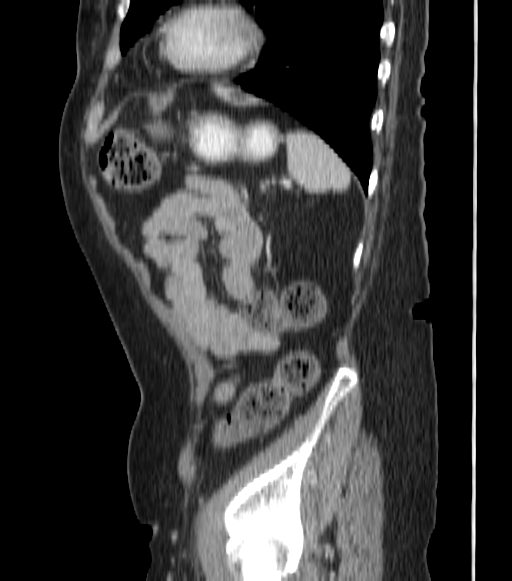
Contrast-enhanced CT, sagittal reformat, soft-tissue window.
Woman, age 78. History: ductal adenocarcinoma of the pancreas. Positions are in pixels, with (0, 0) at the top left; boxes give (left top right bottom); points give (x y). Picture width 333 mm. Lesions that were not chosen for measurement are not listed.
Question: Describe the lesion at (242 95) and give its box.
Answer: Lesion in the liver, 1.6 cm in long axis; box (229 88 252 100).